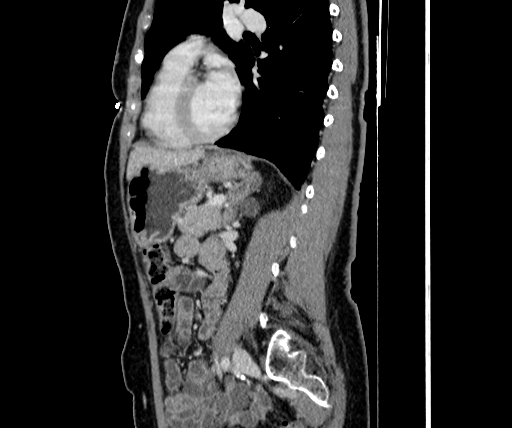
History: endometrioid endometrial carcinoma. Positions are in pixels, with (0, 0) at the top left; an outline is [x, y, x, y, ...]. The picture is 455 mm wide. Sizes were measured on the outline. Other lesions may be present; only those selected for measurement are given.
Retroperitoneal lymph node: 13 mm in short axis, averaging 55 HU; outline [231, 205, 236, 205, 237, 208, 236, 210, 237, 212, 236, 213, 237, 214, 235, 220, 229, 223, 224, 224, 222, 221, 222, 214, 225, 207]. Lesion in the left adrenal gland: 30 mm in long axis, mean 40 HU; outline [251, 173, 259, 173, 263, 178, 263, 181, 260, 188, 242, 199, 237, 199, 236, 195, 237, 191, 247, 183, 248, 177].
Sagittal reformat of a contrast-enhanced CT (venous phase), soft-tissue window (W 350, L 50).